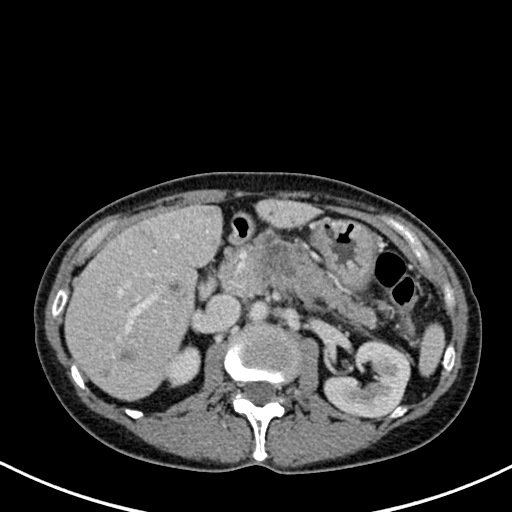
Picture 1: Axial slice of a contrast-enhanced CT, soft-tissue window (W 350, L 50).
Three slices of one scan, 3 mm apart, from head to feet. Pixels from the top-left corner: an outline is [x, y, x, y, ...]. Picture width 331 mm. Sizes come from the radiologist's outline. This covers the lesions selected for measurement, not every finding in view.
The picture shows a mass in the head of the pancreas, 2.9 × 2.8 cm, about 50 HU; outline [272, 240, 283, 240, 291, 243, 295, 248, 299, 258, 299, 267, 297, 274, 292, 278, 285, 281, 272, 281, 262, 276, 256, 264, 256, 257, 259, 248, 264, 243].
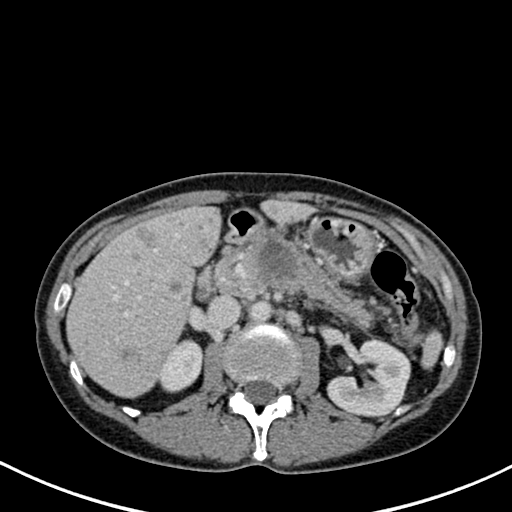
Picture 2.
A mass in the head of the pancreas is seen (3.3 × 3.0 cm, mean 40 HU); outline [271, 238, 279, 238, 290, 242, 296, 246, 301, 259, 301, 268, 298, 275, 287, 282, 272, 283, 263, 280, 257, 275, 253, 265, 253, 253, 255, 248, 261, 241].
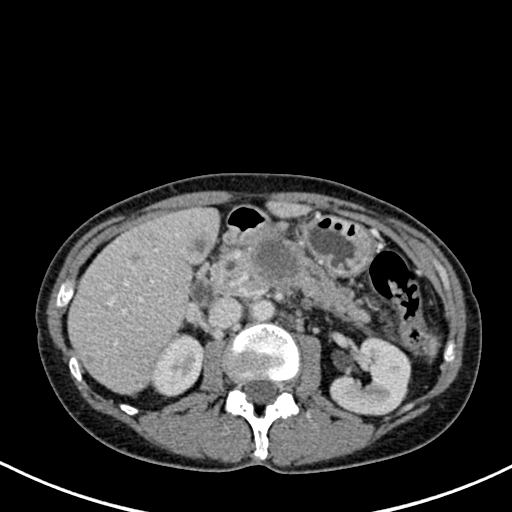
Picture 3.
Mass in the head of the pancreas: 3.4 × 3.2 cm, mean 40 HU; outline [278, 237, 293, 242, 299, 248, 303, 263, 299, 275, 292, 281, 284, 284, 269, 284, 256, 278, 252, 269, 252, 254, 260, 240].
The mass in the head of the pancreas proved to be ductal adenocarcinoma of the pancreas.